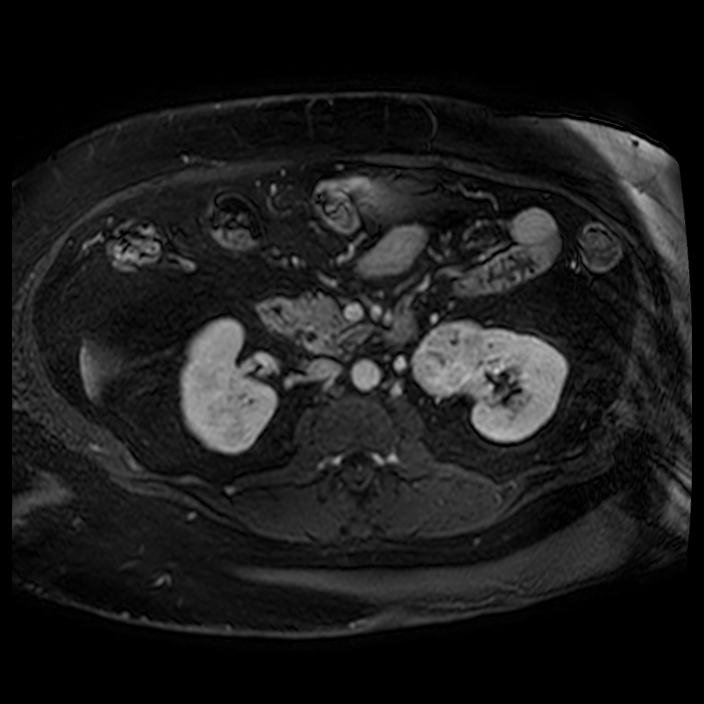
Post-contrast fat-suppressed T1-weighted MRI, axial slice.
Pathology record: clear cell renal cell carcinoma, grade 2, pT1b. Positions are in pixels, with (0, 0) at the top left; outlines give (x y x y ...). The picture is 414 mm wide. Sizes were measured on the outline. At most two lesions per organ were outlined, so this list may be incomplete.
Measured lesion:
- Tumor in the left kidney: 4.9 × 3.9 cm; outline (465 320 477 323 486 338 486 354 484 364 476 378 461 390 449 395 439 395 423 388 413 374 412 361 415 350 428 334 436 327 451 322)